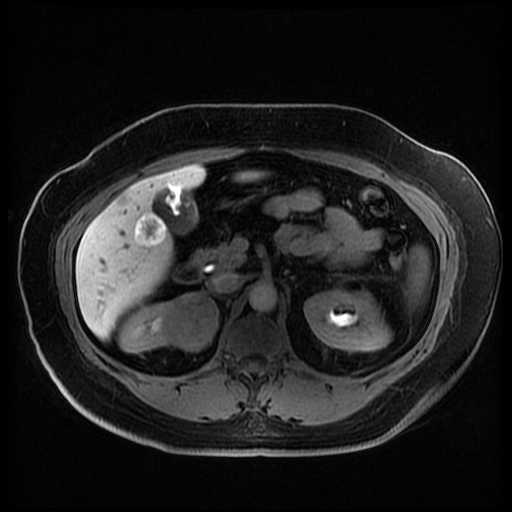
Picture 1: Axial slice of a post-contrast fat-suppressed T1-weighted MRI.
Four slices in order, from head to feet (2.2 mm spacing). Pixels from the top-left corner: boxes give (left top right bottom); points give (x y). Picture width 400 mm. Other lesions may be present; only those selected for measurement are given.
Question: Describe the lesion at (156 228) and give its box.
Answer: Lesion in the liver, 28 × 27 mm; box (134 213 167 247).
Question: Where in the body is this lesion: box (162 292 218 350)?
Answer: Right renal mass, 48 × 44 mm.
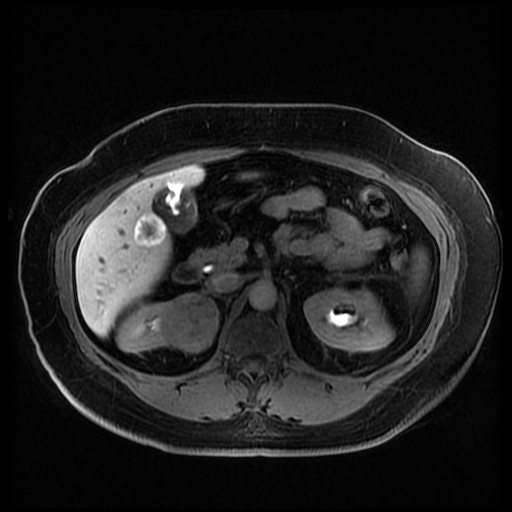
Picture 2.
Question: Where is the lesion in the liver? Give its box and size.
Answer: Box (133 213 165 246), 28 mm in long axis.
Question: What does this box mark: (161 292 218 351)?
Answer: Right renal mass, 48 × 46 mm.
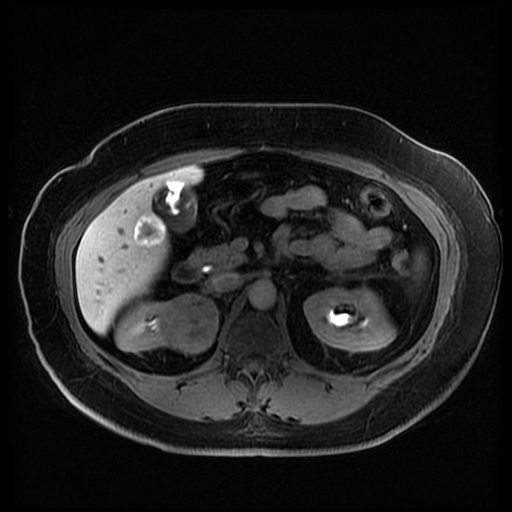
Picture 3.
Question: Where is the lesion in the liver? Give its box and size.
Answer: Box (133 214 165 247), 28 mm in long axis.
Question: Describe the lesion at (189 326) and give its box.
Answer: Right renal mass, 48 × 47 mm; box (160 293 218 352).
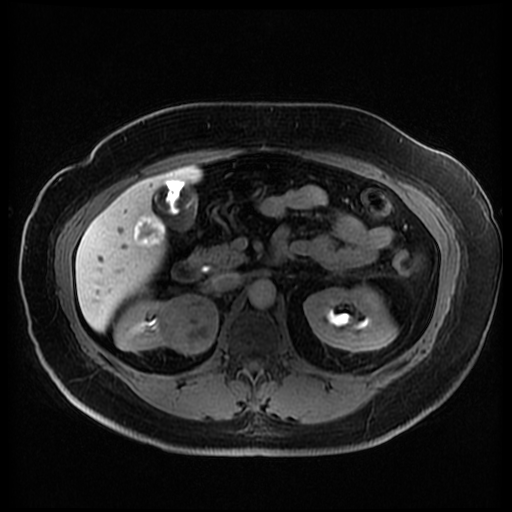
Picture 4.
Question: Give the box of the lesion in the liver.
Answer: Box (133 214 165 246), 27 × 25 mm.
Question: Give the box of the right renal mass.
Answer: Box (159 293 220 353), 49 mm in long axis.